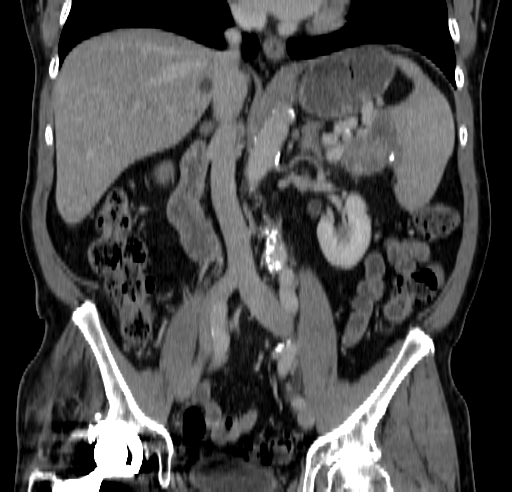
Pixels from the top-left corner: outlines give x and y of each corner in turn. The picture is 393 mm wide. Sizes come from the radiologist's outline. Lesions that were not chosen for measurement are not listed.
- Pancreatic tail mass: 58 mm in long axis; <outline>378 106 391 110 396 127 397 146 401 150 400 162 389 164 368 175 351 174 340 161 344 144 373 124 378 115</outline>
Tissue diagnosis of the pancreatic tail mass: pancreatic ductal adenocarcinoma.
Coronal reformat of a venous-phase CT, soft-tissue window.